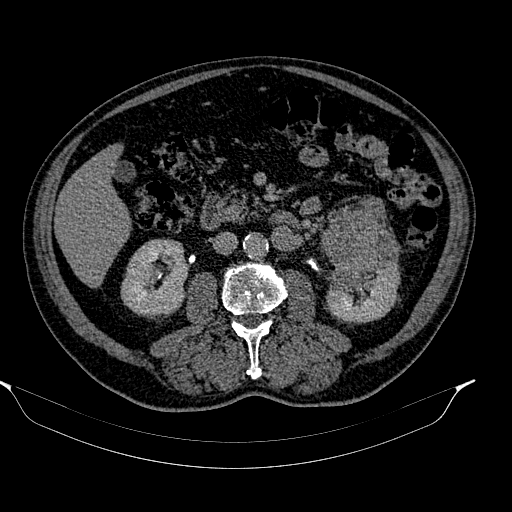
TECHNIQUE: Axial slice of a contrast-enhanced CT, soft-tissue window (W 400, L 90).
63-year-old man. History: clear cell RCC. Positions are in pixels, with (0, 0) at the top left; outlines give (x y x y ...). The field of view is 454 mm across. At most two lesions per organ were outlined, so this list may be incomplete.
FINDINGS:
1. A retroperitoneal lymph node is seen (2.1 cm in short axis); outline (285 225 291 230 295 238 295 244 290 251 279 250 272 245 271 233 276 226).
2. Tumor in the left kidney: 8.8 × 6.7 cm; outline (367 197 378 197 384 205 387 227 397 246 396 257 379 270 366 286 353 290 341 289 336 284 334 265 324 249 324 232 330 221).